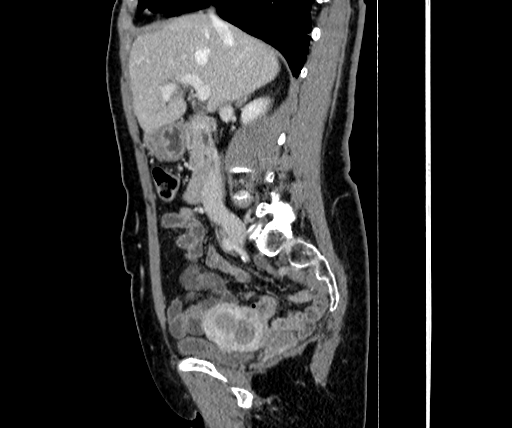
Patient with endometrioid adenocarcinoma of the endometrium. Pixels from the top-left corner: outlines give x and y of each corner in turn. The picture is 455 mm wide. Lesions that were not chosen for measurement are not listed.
| Finding | Details | Position |
|---|---|---|
| Uterus with the tumor inside it | 61 mm in long axis, about 90 HU | <outline>222 304 256 309 264 323 265 331 269 335 262 340 262 346 257 350 221 351 208 340 204 331 203 321 208 309</outline> |
| Whole right adrenal gland | 18 × 6 mm, about 65 HU | <outline>251 94 245 104 241 105 235 105 243 96</outline> |
Venous-phase CT, sagittal reformat, soft-tissue window (W 350, L 50).